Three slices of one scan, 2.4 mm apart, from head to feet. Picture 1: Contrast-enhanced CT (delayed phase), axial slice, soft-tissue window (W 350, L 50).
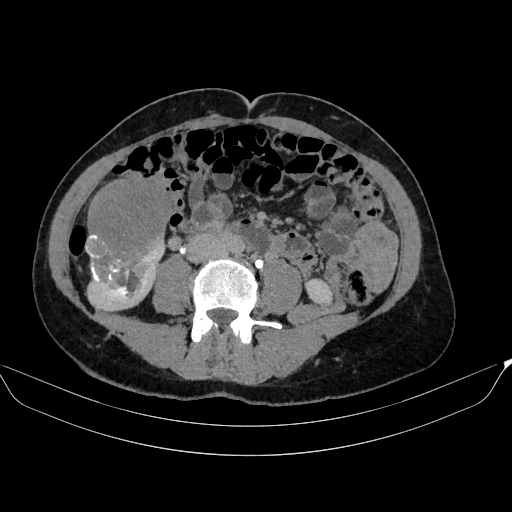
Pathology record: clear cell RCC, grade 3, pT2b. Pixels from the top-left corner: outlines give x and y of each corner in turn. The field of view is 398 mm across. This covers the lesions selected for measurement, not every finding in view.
The picture shows a right renal lesion, 4.5 × 2.6 cm, averaging 75 HU; <outline>88 235 97 235 118 259 126 264 127 273 119 284 112 286 104 285 93 277 90 256 85 247</outline>. Right renal mass: 6.8 cm in long axis, averaging 40 HU; <outline>136 178 165 188 171 202 171 210 159 241 144 257 130 263 115 255 102 238 89 231 88 211 91 200 103 186 112 181</outline>.
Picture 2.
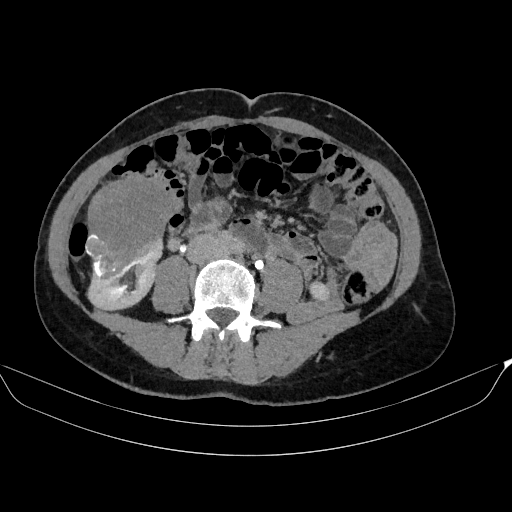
A right renal lesion is seen (3.9 × 2.2 cm, mean 90 HU); <outline>91 234 97 236 122 262 117 275 110 280 103 280 97 276 92 258 86 251 86 241</outline>. Right renal mass: 6.9 cm in long axis, averaging 40 HU; <outline>142 179 164 187 172 200 173 211 162 235 130 260 116 255 90 231 88 213 93 196 106 185 119 180</outline>.
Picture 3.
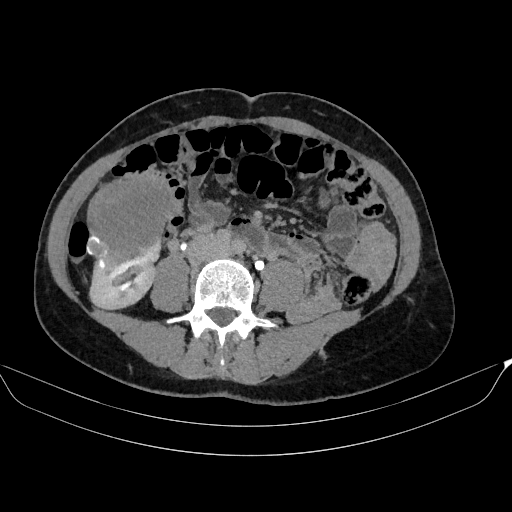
The picture shows a right renal lesion, 3.2 × 1.8 cm, about 95 HU; <outline>93 236 96 237 107 246 117 259 117 263 114 269 107 272 101 272 98 271 95 256 90 254 87 252 86 245 89 237</outline>. Right renal mass: 6.9 × 5.9 cm, about 40 HU; <outline>127 179 145 179 161 183 168 189 172 197 173 210 156 241 131 257 125 257 114 254 105 242 90 231 87 216 89 206 100 189</outline>.